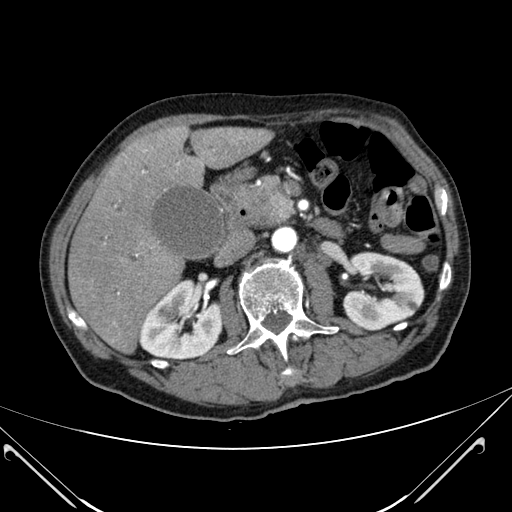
Axial slice of a contrast-enhanced CT, soft-tissue window (W 350, L 50), mean of 3 thin slices.
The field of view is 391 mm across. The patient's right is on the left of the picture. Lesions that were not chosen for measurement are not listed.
Selected for measurement: Mass in the head of the pancreas: 17 × 16 mm, averaging 70 HU.
The mass in the head of the pancreas proved to be pancreatic ductal adenocarcinoma.